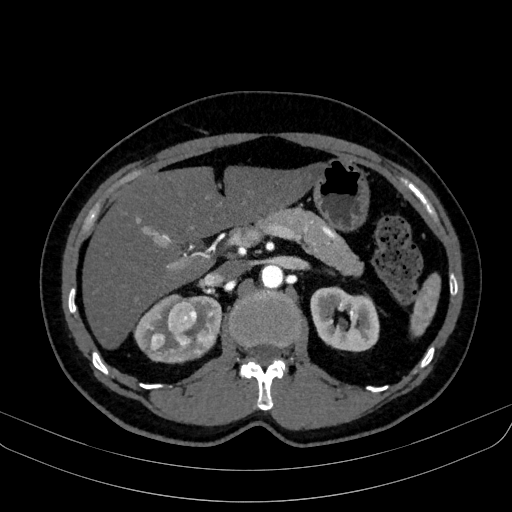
Arterial-phase CT, axial slice, soft-tissue window (W 400, L 90).
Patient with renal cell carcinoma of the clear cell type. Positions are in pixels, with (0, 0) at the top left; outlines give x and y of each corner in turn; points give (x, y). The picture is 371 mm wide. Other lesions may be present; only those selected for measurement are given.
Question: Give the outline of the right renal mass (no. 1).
Answer: <outline>187 302 192 304 196 314 195 320 185 331 176 334 169 331 167 326 168 314 176 303</outline>, 25 × 19 mm, about 155 HU.
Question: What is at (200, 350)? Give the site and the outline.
Answer: Outer part of the right renal mass (no. 2), 22 × 16 mm; <outline>200 330 208 330 213 332 215 337 213 346 202 355 199 356 192 353 187 346 188 338</outline>.